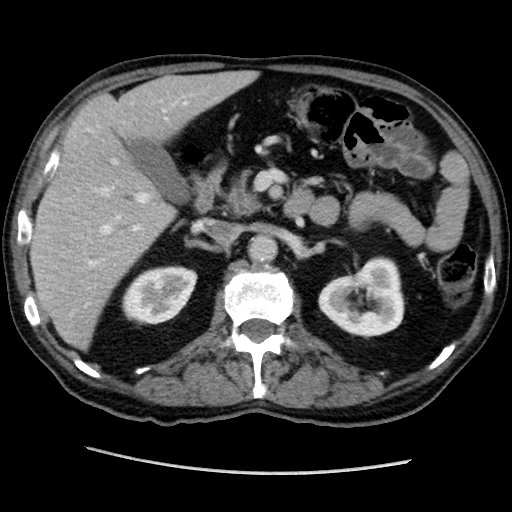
TECHNIQUE: Axial slice of a contrast-enhanced CT, soft-tissue window (W 360, L 60).
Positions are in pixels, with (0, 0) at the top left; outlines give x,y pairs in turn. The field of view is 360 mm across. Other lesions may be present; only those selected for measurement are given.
FINDINGS: The picture shows a mass in the pancreas, 2.6 × 1.7 cm, about 60 HU; outline (233,188,238,188,251,193,257,199,261,206,261,209,254,212,234,212,230,203,229,195,230,190).